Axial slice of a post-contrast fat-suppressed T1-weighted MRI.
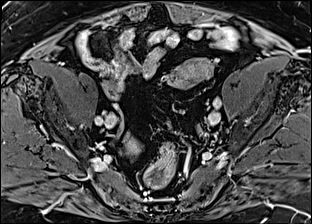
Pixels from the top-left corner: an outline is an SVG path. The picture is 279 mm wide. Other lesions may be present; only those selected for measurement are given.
[{"finding": "outer part of the uterus", "details": "29 mm in long axis", "outline": "M128 130L135 139L144 143L145 147L140 153L137 159L134 161H130L128 157L124 154V147L121 143V140L125 132Z"}]